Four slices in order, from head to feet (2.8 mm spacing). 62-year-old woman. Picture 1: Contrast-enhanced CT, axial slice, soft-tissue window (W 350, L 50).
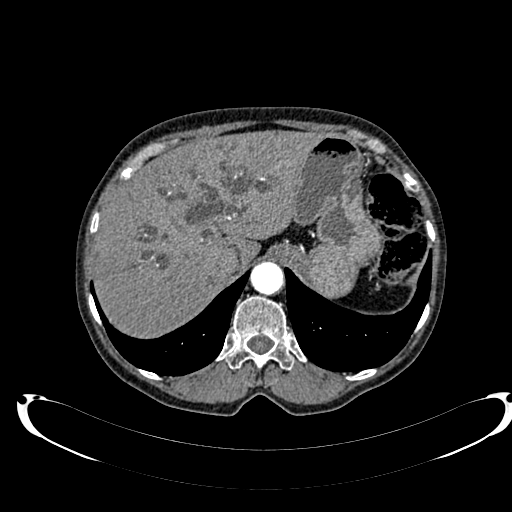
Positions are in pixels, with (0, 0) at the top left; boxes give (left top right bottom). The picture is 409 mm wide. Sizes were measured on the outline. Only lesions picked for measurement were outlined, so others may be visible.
- Hepatic lesion: 9 × 8 mm; box (272 130 281 138)
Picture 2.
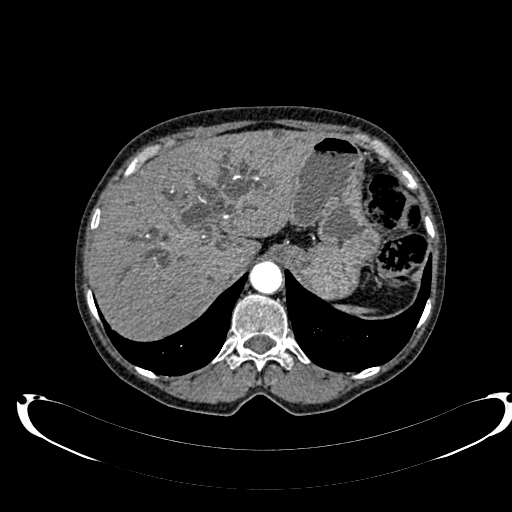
- Hepatic lesion: 12 × 10 mm; box (271 129 284 140)
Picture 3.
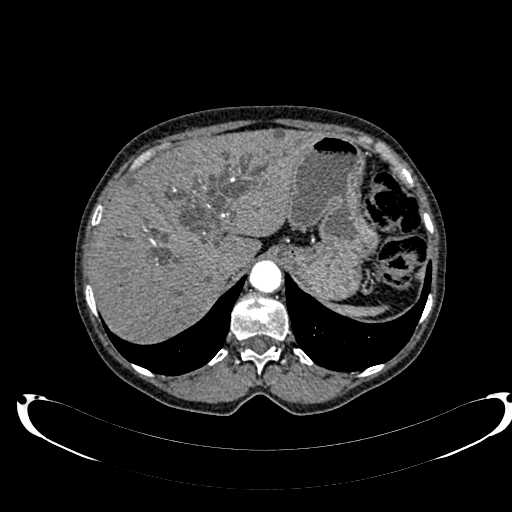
- Hepatic lesion: 11 × 10 mm; box (272 128 285 139)
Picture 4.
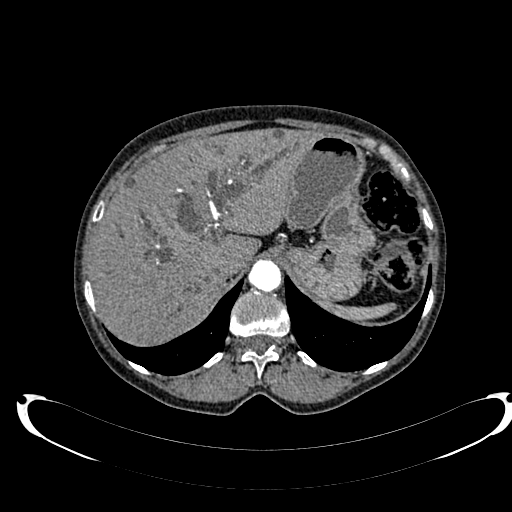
- Hepatic lesion: 12 mm in long axis; box (271 128 285 139)